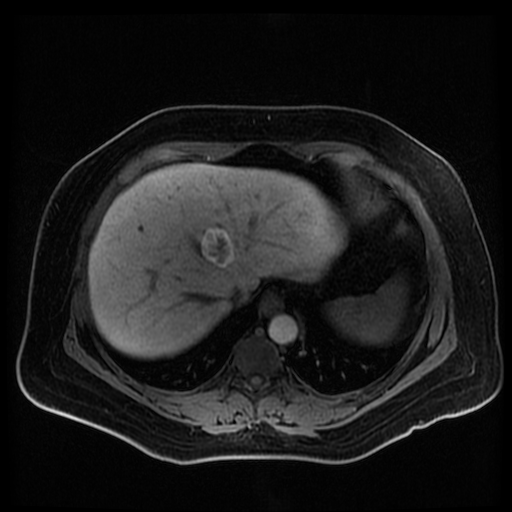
Picture 1: Axial slice of a post-contrast fat-suppressed T1-weighted MRI.
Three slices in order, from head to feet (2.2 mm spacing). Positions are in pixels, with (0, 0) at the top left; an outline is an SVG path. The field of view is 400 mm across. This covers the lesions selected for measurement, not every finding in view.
The picture shows a hepatic mass, 3.2 × 2.5 cm; outline M210 229H219L224 231L231 241L233 256L231 262L226 266H217L213 264L202 253L200 240L204 232Z.
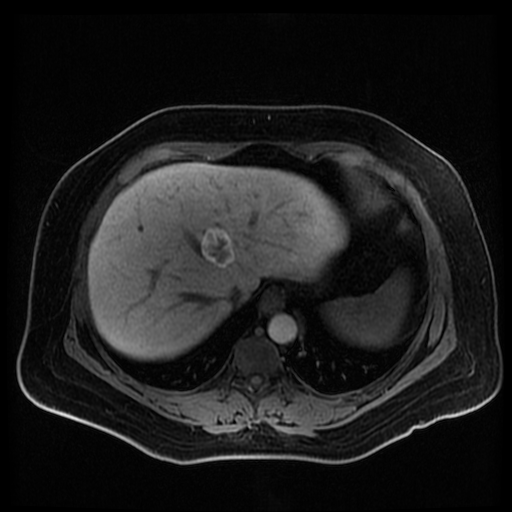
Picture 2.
Hepatic mass: 3.4 cm in long axis; outline M210 228H220L227 233L235 248V260L232 264L220 267L214 265L207 259L201 248V238L206 230Z.
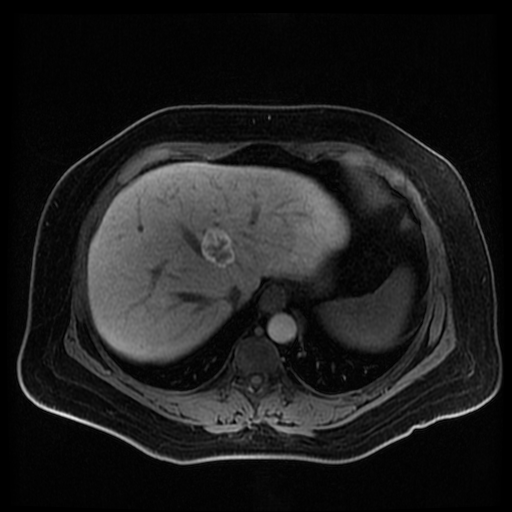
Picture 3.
Hepatic mass: 3.3 × 2.5 cm; outline M211 228H219L225 231L233 244L234 248V259L232 264L228 266L222 267L213 265L205 259L202 253L201 243L204 233Z.